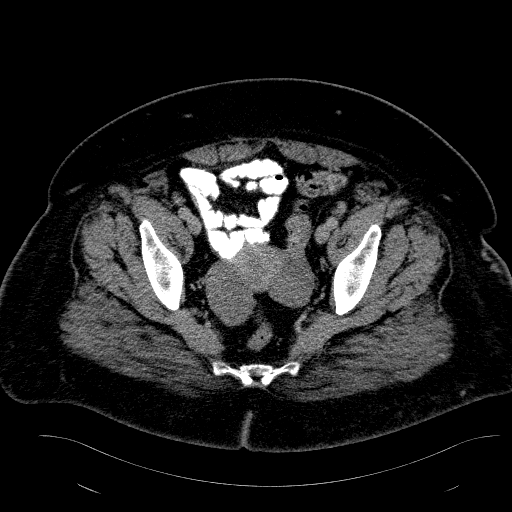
Axial slice of a CT, soft-tissue window (W 300, L 70).
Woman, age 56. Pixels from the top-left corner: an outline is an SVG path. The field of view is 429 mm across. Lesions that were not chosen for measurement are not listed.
- Region outlined for the tumor in the uterus: 2.5 × 2.1 cm, averaging 65 HU; outline M252 255H260L267 258L270 264L269 271L263 280L260 283H255L252 282L248 275L245 267V263L246 259Z
- Left pelvic lymph node: 1.1 cm in short axis, averaging 45 HU; outline M341 201L345 203L346 208L344 214L338 218L333 216L332 211L336 202Z
The tumor in the uterus proved to be endometrial carcinoma, endometrioid type.